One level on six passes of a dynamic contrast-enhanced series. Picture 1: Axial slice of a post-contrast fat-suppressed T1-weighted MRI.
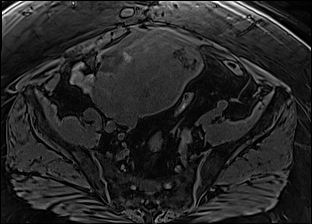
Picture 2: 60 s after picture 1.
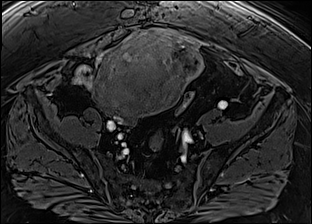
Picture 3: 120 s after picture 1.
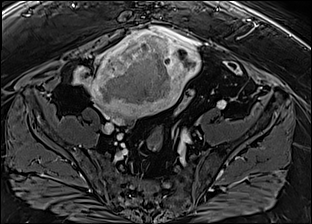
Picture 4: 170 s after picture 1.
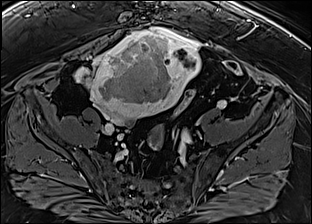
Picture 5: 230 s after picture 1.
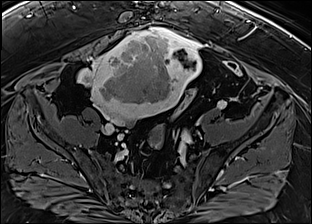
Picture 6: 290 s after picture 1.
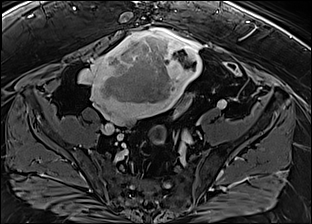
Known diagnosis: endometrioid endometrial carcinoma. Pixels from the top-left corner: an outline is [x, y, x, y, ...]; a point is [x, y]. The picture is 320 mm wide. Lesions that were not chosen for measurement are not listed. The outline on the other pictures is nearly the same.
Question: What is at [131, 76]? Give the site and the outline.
Answer: Tumor-bearing uterus, 122 mm in long axis; outline [157, 30, 198, 50, 201, 70, 186, 84, 171, 107, 118, 125, 93, 105, 91, 90, 102, 58, 132, 33].
Signal of the tumor-bearing uterus, relative to picture 1: 1.3× on picture 2, 2.3× on picture 3, 2.4× on picture 4, 2.4× on picture 5 and 2.3× on picture 6.